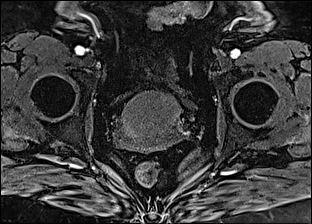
Picture 1: Post-contrast fat-suppressed T1-weighted MRI, axial slice.
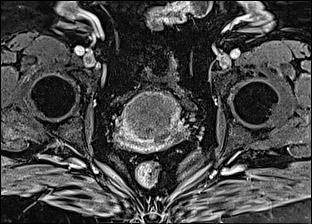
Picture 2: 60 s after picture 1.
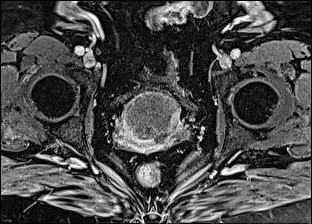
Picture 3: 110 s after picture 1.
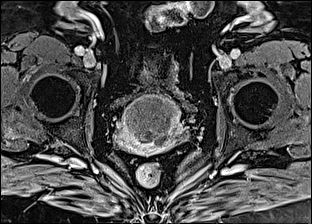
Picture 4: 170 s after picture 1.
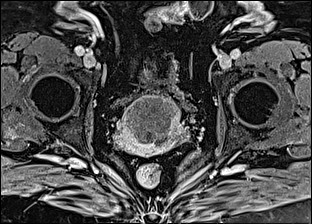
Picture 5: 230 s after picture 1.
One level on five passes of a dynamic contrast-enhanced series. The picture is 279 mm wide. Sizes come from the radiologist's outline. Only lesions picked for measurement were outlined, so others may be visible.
FINDINGS: The picture shows the uterus, 66 × 54 mm.
Compared with picture 1, the uterus has a signal of 1.5× on picture 2, 1.5× on picture 3, 1.5× on picture 4 and 1.5× on picture 5.